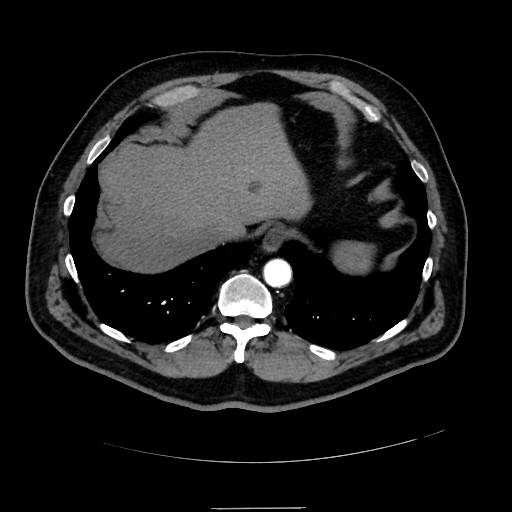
Picture 1: Arterial-phase CT, axial slice, soft-tissue window (W 360, L 60).
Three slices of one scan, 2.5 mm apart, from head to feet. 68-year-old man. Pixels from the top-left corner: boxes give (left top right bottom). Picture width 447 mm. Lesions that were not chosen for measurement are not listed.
Selected for measurement: The picture shows a lesion in the liver, 13 × 12 mm, averaging 20 HU; box (248 180 261 193).
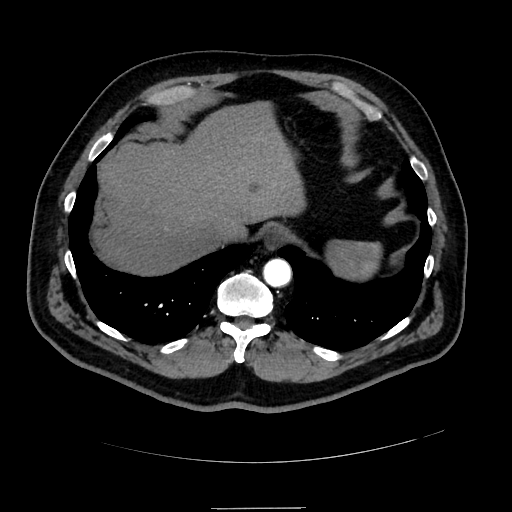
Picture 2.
The picture shows a lesion in the liver, 12 × 10 mm, averaging 25 HU; box (248 181 260 193).
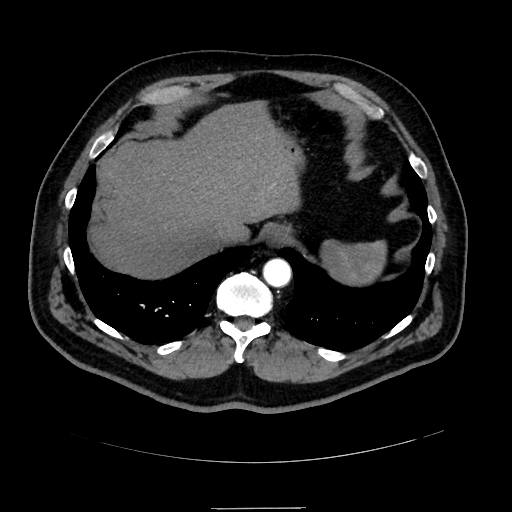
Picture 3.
The edge of the lesion in the liver is seen (7 mm in long axis); box (249 184 256 191).